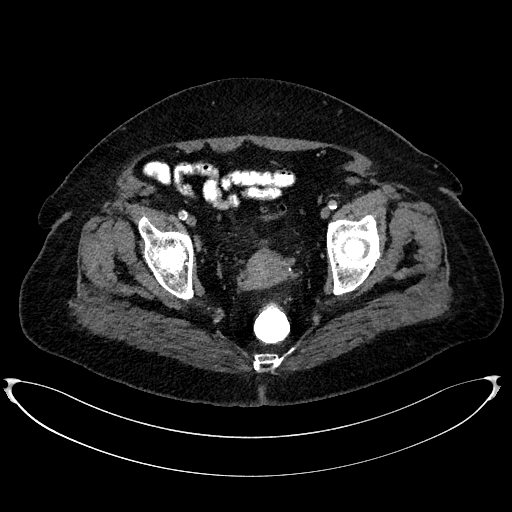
Picture 1: Venous-phase CT, axial slice, soft-tissue window.
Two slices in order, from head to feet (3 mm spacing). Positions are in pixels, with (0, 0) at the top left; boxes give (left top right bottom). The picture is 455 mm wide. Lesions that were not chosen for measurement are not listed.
FINDINGS: The uterus (wall and tumor together) is seen (40 × 35 mm); box (246 248 289 287).
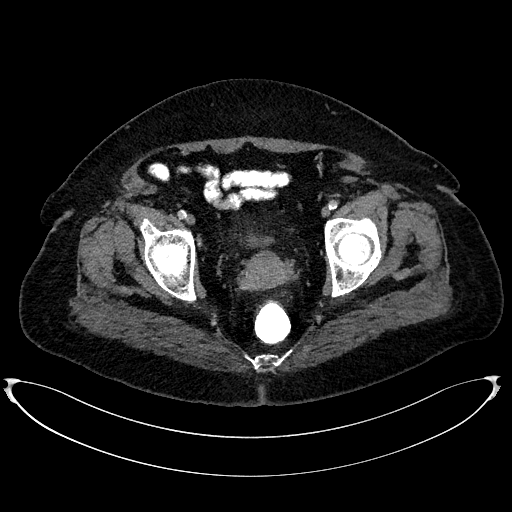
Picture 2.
FINDINGS: The uterus (wall and tumor together) is seen (44 × 35 mm); box (242 251 289 289).
IMPRESSION: Tissue diagnosis of the tumor in the uterus: endometrioid adenocarcinoma of the endometrium.